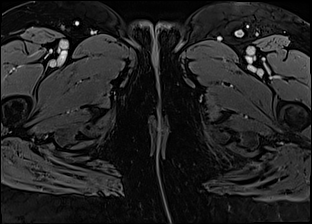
Axial slice of a post-contrast fat-suppressed T1-weighted MRI.
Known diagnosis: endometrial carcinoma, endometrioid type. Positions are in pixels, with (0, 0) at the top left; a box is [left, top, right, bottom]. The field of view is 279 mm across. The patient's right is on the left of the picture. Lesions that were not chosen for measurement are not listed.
- Outer part of the right inguinal lymph node: 0.5 cm in short axis; box [60, 25, 65, 30]